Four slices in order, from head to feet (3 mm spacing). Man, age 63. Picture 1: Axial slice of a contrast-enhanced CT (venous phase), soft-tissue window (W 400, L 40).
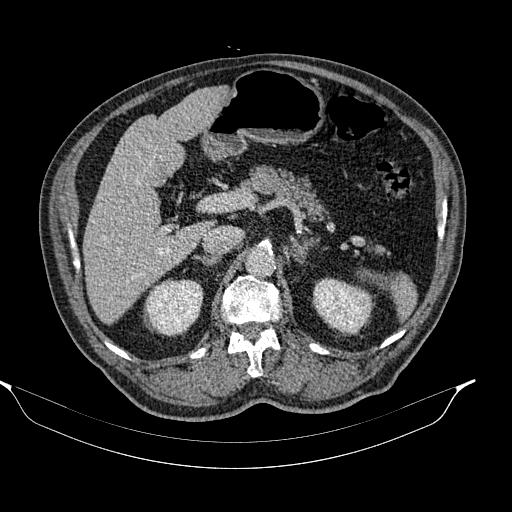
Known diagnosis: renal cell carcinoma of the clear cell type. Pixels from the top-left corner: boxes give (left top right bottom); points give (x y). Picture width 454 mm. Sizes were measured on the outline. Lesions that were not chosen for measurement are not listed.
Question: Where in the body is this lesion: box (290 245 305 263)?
Answer: Left adrenal lesion, 17 × 12 mm, mean 30 HU.
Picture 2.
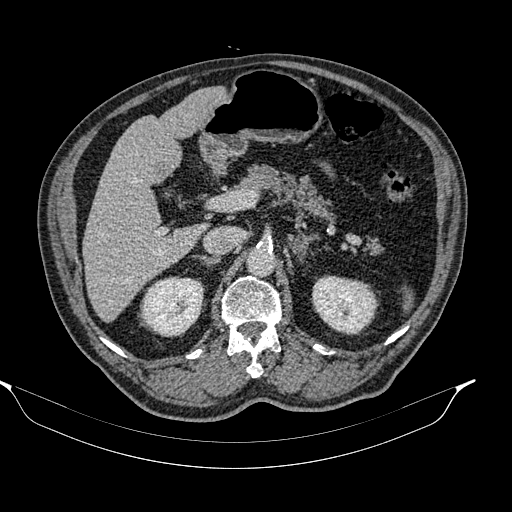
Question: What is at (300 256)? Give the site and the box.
Answer: Outer part of the left adrenal lesion, 12 × 6 mm; box (293 249 302 259).
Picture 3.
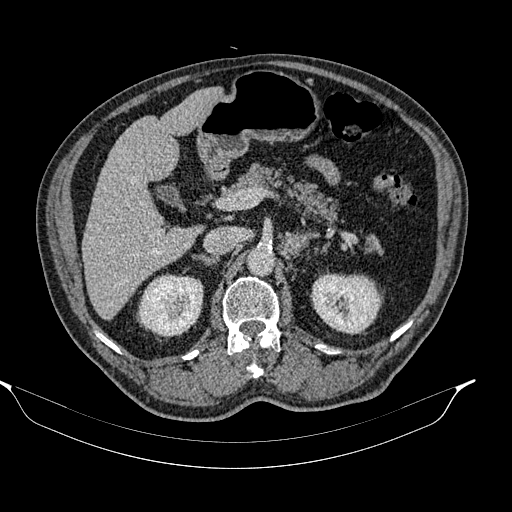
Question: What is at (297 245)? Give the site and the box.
Answer: Edge of the retroperitoneal lymph node, 20 × 16 mm; box (282 236 302 255).
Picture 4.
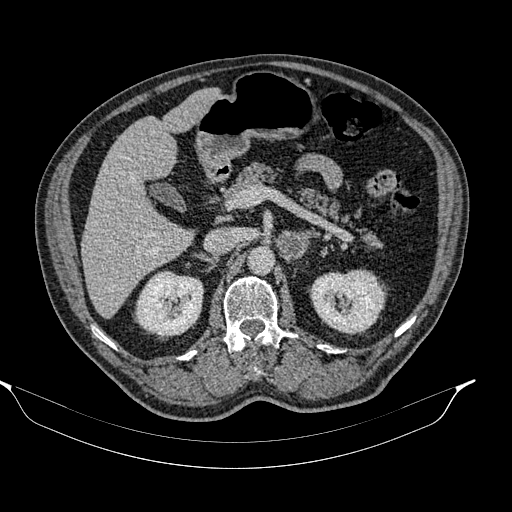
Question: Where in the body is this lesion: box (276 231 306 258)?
Answer: Retroperitoneal lymph node, 28 × 25 mm, averaging 40 HU.